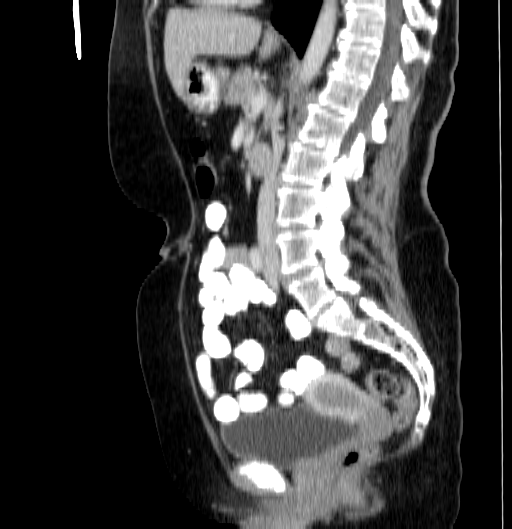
CT, sagittal reformat, soft-tissue window (W 350, L 50).
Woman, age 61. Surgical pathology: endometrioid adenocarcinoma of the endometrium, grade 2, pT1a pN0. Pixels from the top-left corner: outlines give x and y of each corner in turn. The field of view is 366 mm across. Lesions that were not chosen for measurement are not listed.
Region outlined for the tumor in the uterus: 68 × 33 mm, about 95 HU; <outline>325 370 335 370 389 411 391 430 384 439 367 444 356 435 359 425 345 423 317 414 303 397 306 386</outline>.